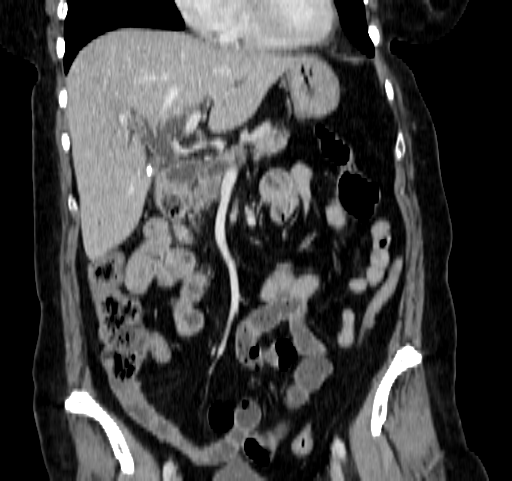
Coronal reformat of a contrast-enhanced CT, soft-tissue window (W 350, L 50).
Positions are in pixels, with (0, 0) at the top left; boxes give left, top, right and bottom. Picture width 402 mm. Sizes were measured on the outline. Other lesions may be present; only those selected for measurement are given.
Tumor in the pancreas: 25 × 21 mm; <box>201 172 224 198</box>.